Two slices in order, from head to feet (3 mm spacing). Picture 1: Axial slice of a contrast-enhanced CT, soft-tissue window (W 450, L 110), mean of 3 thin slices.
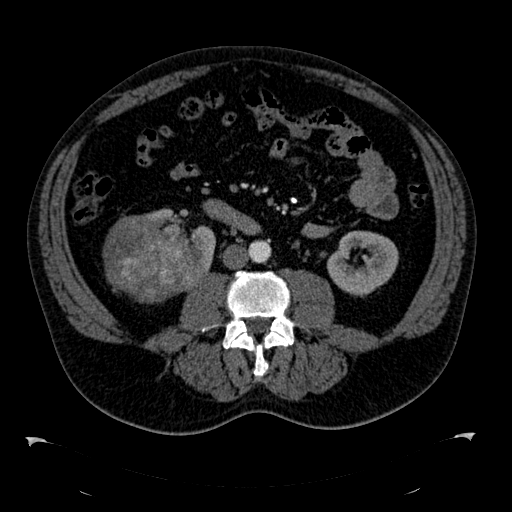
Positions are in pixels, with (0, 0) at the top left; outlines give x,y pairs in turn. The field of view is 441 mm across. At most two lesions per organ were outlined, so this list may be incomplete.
FINDINGS: The picture shows a mass in the right kidney, 95 mm in long axis, about 60 HU; outline (129,215,152,216,158,220,164,234,174,241,194,243,204,248,209,257,208,271,190,290,156,301,134,299,119,292,104,272,103,242,107,229,115,221).
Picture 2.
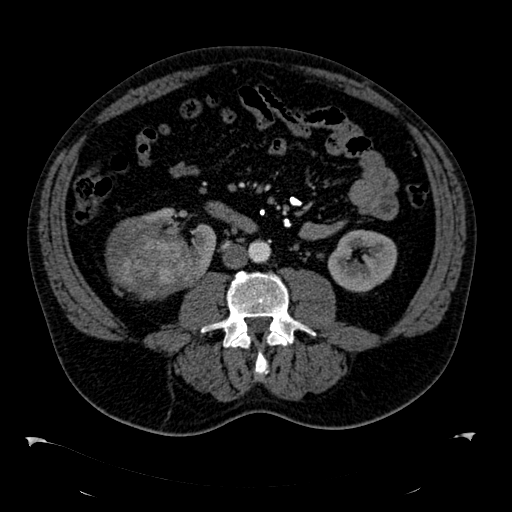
FINDINGS: The picture shows a mass in the right kidney, 85 × 66 mm, mean 60 HU; outline (150,216,165,236,200,252,202,258,201,272,190,285,164,296,149,298,137,295,119,285,110,274,107,246,111,232,131,218).
IMPRESSION: The mass in the right kidney proved to be clear cell RCC.